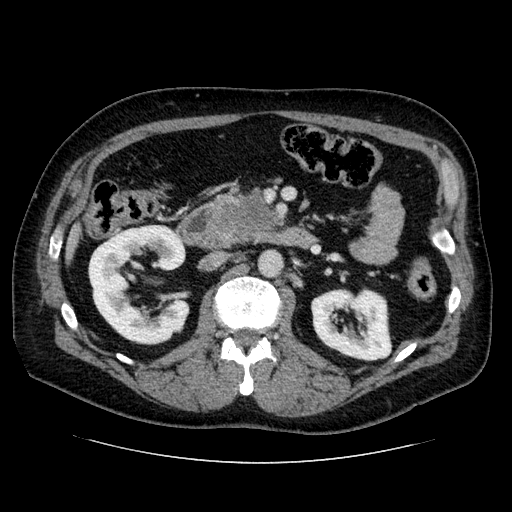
Axial slice of a contrast-enhanced CT (venous phase), soft-tissue window (W 350, L 50).
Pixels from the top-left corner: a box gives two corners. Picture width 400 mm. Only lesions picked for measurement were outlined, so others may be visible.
[{"finding": "pancreatic head mass", "details": "49 × 29 mm", "box": "x1=211 y1=195 x2=273 y2=236"}]
The pancreatic head mass proved to be pancreatic ductal adenocarcinoma.